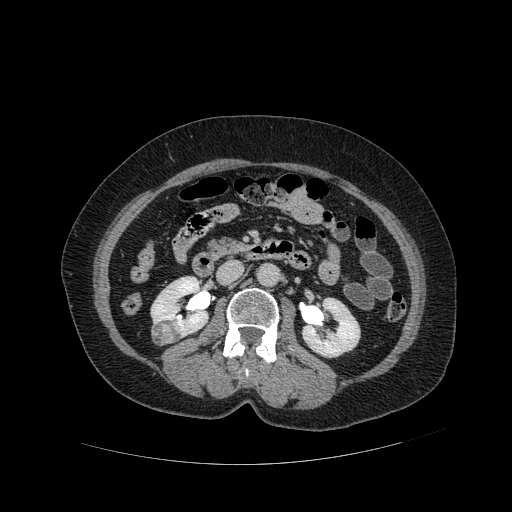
Contrast-enhanced CT (delayed phase), axial slice, soft-tissue window (W 400, L 50).
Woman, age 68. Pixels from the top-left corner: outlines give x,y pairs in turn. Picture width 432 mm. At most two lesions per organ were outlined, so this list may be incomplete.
A lesion in the right kidney is seen (2.8 × 2.4 cm, about 85 HU); outline (161,319,176,319,181,327,180,338,170,343,155,344,151,333,152,325).